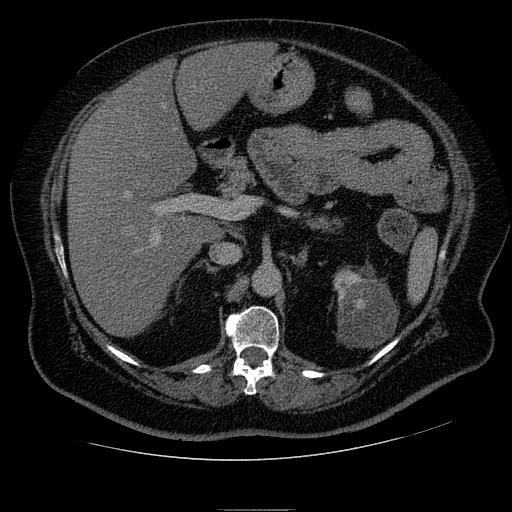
Picture 1: Contrast-enhanced CT, axial slice, soft-tissue window (W 450, L 110).
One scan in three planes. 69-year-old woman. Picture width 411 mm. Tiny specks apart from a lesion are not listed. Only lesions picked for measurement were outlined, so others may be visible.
Left renal mass: 58 × 55 mm, about 35 HU.
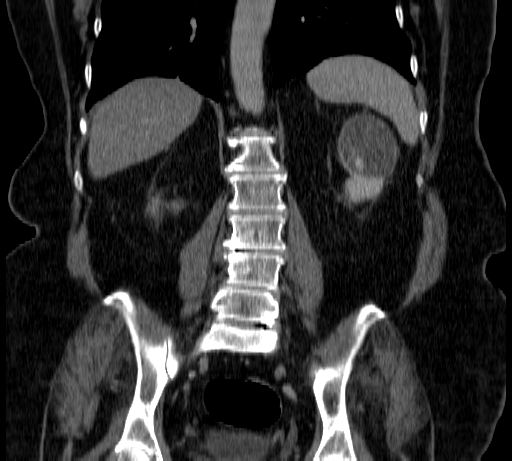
Picture 2: Contrast-enhanced CT, coronal reformat, soft-tissue window (W 450, L 110).
Outer part of the mass in the right kidney: 9 mm in long axis. The picture shows a left renal mass, 57 × 48 mm, mean 30 HU.
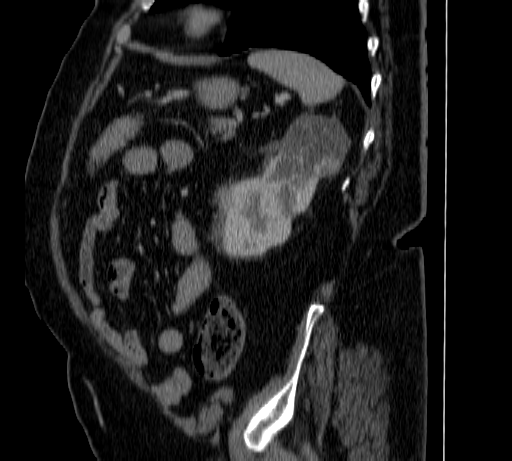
Picture 3: Contrast-enhanced CT, sagittal reformat, soft-tissue window (W 450, L 110).
A left renal mass is seen (60 × 53 mm, averaging 30 HU).
In three dimensions the left renal mass is 58 × 55 × 55 mm (long axis, short axis, height), with a volume near 79 mL.